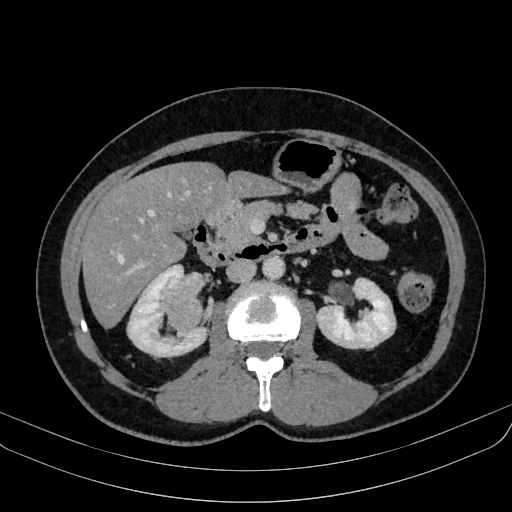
Picture 1: Contrast-enhanced CT (venous phase), axial slice, soft-tissue window.
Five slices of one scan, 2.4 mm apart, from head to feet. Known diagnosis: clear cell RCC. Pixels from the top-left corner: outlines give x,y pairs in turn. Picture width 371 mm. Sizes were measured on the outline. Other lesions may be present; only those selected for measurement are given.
Measured lesion:
- Mass in the right kidney: 2.7 × 2.4 cm; outline (180,296,190,296,194,297,198,300,201,309,200,318,198,323,189,328,182,329,173,327,169,323,167,317,167,310,170,304,176,298)
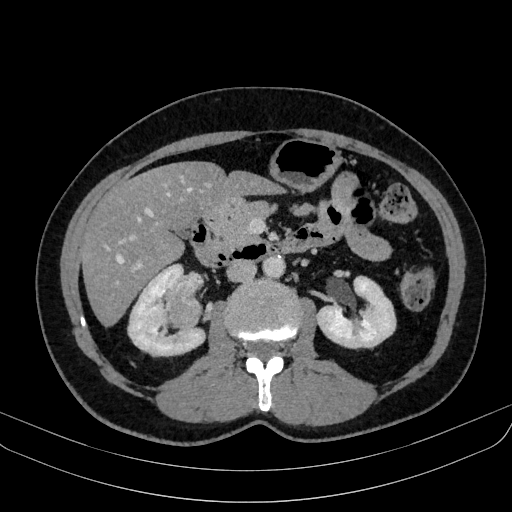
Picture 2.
- Mass in the right kidney: 2.5 cm in long axis; outline (182,297,192,297,198,301,200,307,200,313,197,321,193,325,186,327,178,327,172,325,170,321,169,315,170,308,173,303,177,299)
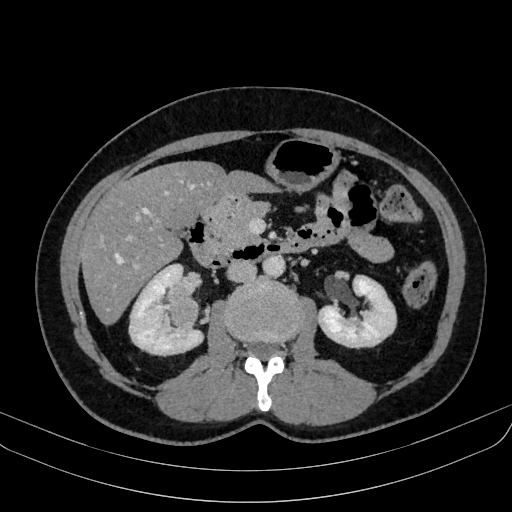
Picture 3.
- Mass in the right kidney: 2.3 cm in long axis; outline (187,298,194,300,198,307,196,320,187,325,174,324,171,315,175,303,181,299)
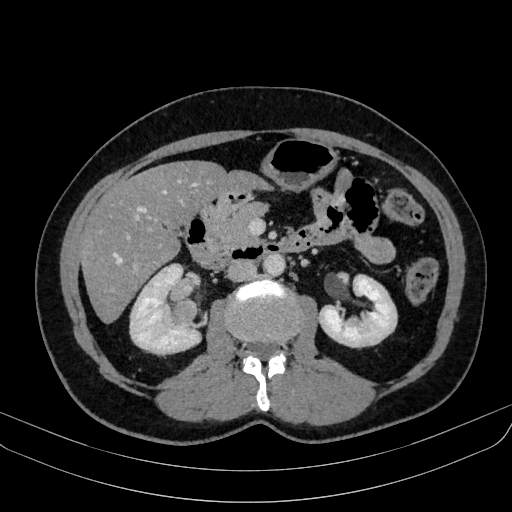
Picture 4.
- Outer part of the mass in the right kidney: 1.8 × 1.6 cm; outline (184,300,193,301,196,306,195,316,190,320,186,321,176,320,173,313,176,304)
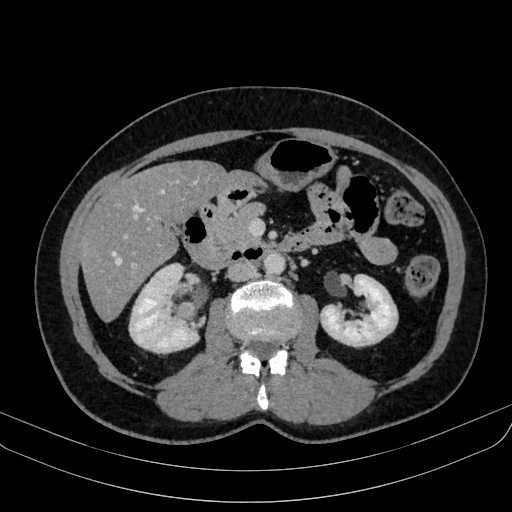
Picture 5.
- Edge of the mass in the right kidney: 1.4 × 1.1 cm; outline (188,302,192,304,194,310,193,313,191,316,185,318,178,317,177,315,177,311,179,306,183,303)